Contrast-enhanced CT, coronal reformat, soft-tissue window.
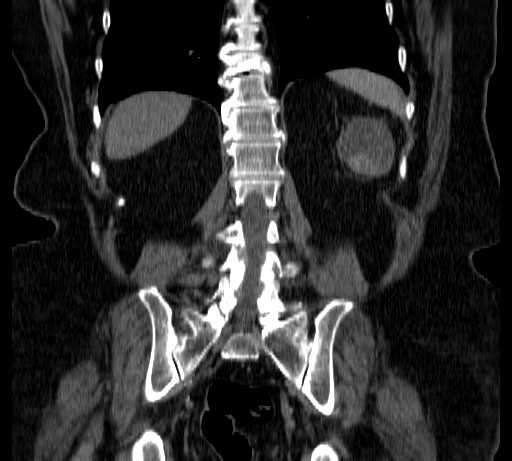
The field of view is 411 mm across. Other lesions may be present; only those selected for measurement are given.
FINDINGS: The picture shows a mass in the left kidney, 52 × 45 mm.